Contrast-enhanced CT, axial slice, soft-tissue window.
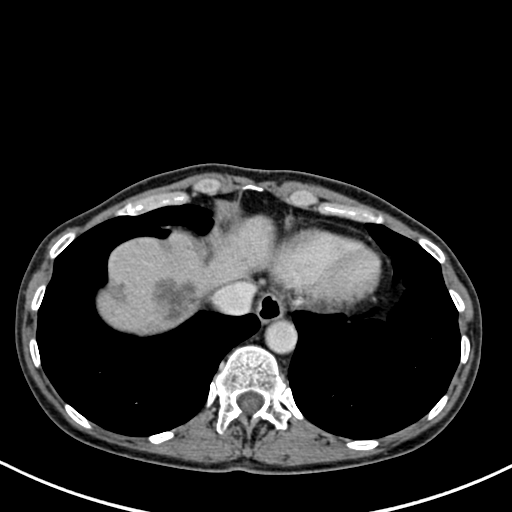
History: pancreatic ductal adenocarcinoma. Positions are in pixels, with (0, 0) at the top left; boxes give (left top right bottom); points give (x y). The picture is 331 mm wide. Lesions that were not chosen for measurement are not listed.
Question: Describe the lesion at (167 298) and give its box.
Answer: Mass in the liver, 3.4 cm in long axis; box (149 276 198 325).